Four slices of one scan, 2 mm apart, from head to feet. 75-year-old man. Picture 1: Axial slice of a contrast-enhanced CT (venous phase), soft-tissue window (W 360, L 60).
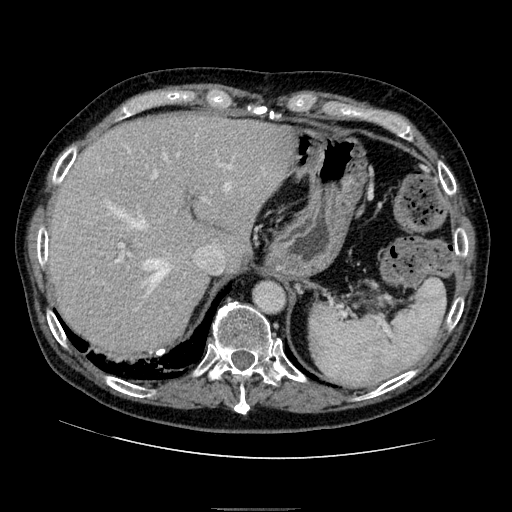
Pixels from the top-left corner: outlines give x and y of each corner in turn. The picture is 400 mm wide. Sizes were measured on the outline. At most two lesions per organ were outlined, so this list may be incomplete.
FINDINGS: The picture shows the edge of the tumor in the pancreas, 22 × 17 mm; <outline>366 291 375 291 380 293 385 299 385 308 381 312 372 313 366 310 361 304 360 300 360 295</outline>.
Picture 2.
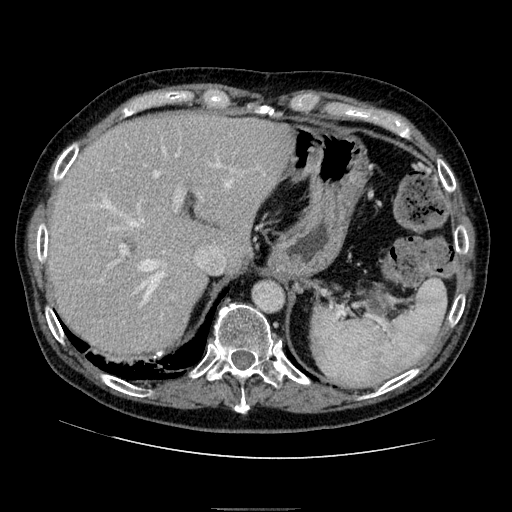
FINDINGS: The edge of the tumor in the pancreas is seen (32 × 19 mm); <outline>360 287 367 289 376 287 383 289 391 300 392 306 390 311 384 314 376 314 368 308 364 297 356 294 356 289</outline>.
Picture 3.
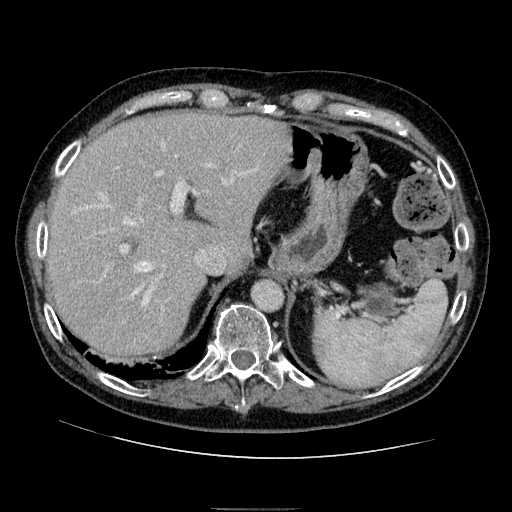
FINDINGS: The picture shows the edge of the tumor in the pancreas, 36 × 28 mm; <outline>383 282 391 285 396 296 396 308 392 315 387 317 378 317 367 313 357 293 357 285 361 283</outline>.
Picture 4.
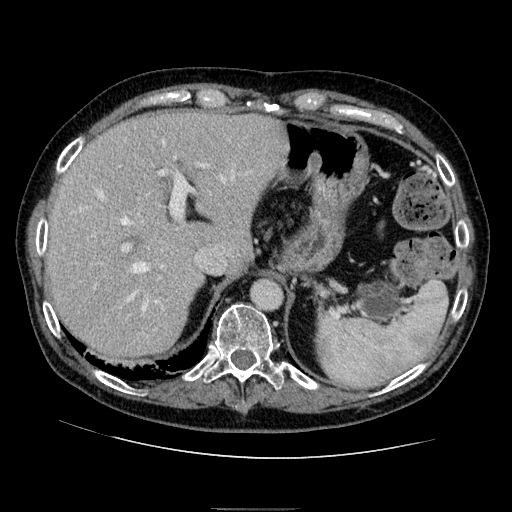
FINDINGS: The edge of the tumor in the pancreas is seen (38 × 31 mm); <outline>379 280 390 282 394 287 398 298 398 308 396 313 389 319 383 321 377 321 368 317 359 305 356 293 357 284 362 282 372 283</outline>.